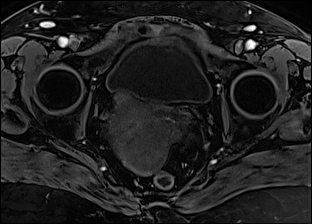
Picture 1: Post-contrast fat-suppressed T1-weighted MRI, axial slice.
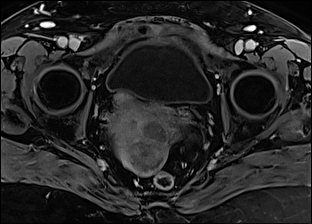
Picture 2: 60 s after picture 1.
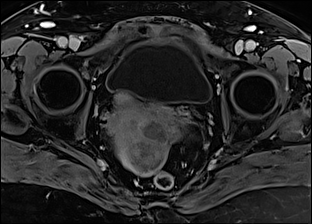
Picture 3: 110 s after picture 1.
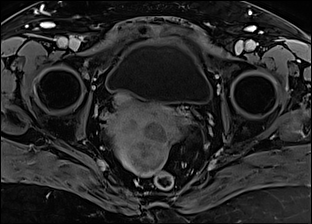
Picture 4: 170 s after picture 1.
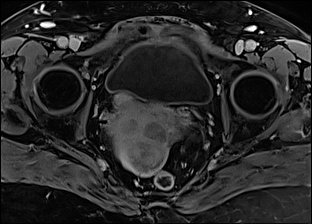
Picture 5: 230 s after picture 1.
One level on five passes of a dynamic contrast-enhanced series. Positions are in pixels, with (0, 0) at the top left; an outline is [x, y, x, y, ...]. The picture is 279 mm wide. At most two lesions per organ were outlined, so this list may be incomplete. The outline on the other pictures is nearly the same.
The tumor-bearing uterus is seen (80 × 64 mm); outline [116, 94, 129, 94, 141, 103, 172, 109, 177, 116, 182, 136, 170, 147, 161, 169, 150, 176, 138, 176, 124, 169, 114, 155, 109, 124, 112, 100].
Compared with picture 1, the tumor-bearing uterus has a signal of 1.6× on picture 2, 1.8× on picture 3, 1.8× on picture 4 and 1.8× on picture 5.
Pathology of the tumor in the uterus: endometrioid endometrial carcinoma.